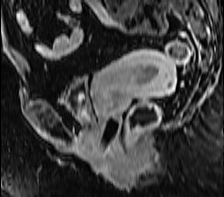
Post-contrast fat-suppressed T1-weighted MRI, sagittal reformat.
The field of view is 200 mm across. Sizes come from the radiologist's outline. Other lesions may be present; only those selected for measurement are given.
The picture shows the uterus with the tumor inside it (part 1 of 2), 10 × 1 mm. The picture shows the uterus with the tumor inside it (part 2 of 2), 81 × 50 mm.
The tumor in the uterus proved to be endometrial carcinoma, endometrioid type.